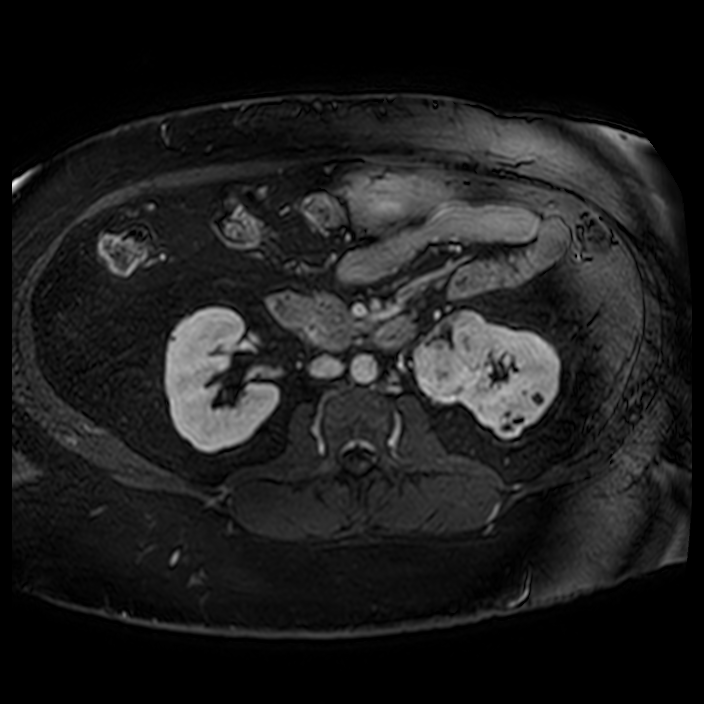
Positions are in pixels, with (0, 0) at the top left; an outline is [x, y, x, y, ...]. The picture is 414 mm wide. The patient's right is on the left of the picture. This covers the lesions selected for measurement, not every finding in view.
FINDINGS: The picture shows a tumor in the left kidney, 5.7 cm in long axis; outline [476, 313, 489, 327, 488, 351, 477, 377, 464, 394, 453, 401, 440, 402, 425, 394, 416, 377, 413, 365, 415, 349, 429, 331, 456, 314].
IMPRESSION: Tissue diagnosis of the tumor in the left kidney: clear cell RCC.
Post-contrast fat-suppressed T1-weighted MRI, axial slice.